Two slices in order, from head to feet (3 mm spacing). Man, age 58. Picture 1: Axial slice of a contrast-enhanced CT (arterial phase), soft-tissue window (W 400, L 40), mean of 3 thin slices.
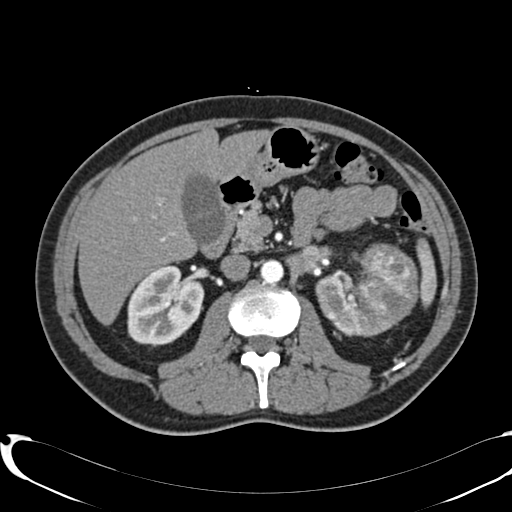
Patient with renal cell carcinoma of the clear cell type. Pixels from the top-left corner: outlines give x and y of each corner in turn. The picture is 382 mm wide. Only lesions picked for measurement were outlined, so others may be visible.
- Outlined region in the left kidney: 6.2 cm in long axis, mean 75 HU; <outline>377 244 390 245 404 251 416 274 418 294 415 303 396 324 373 324 365 319 356 298 357 285 364 275 364 256</outline>
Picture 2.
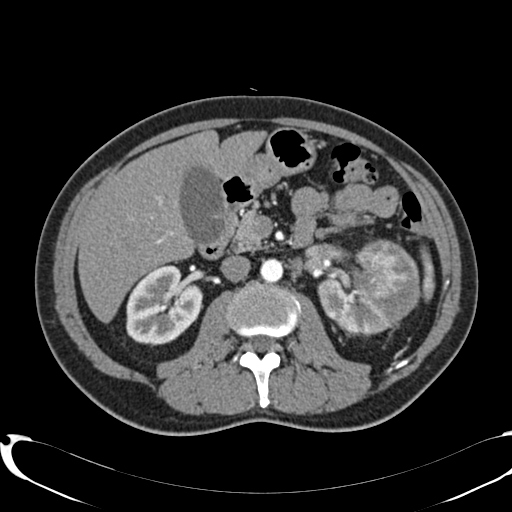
- Outlined region in the left kidney: 6.5 × 4.8 cm, about 75 HU; <outline>378 240 390 241 405 249 416 267 419 297 412 310 392 325 379 324 368 317 358 299 354 285 356 277 363 269 358 260 358 253 365 245</outline>